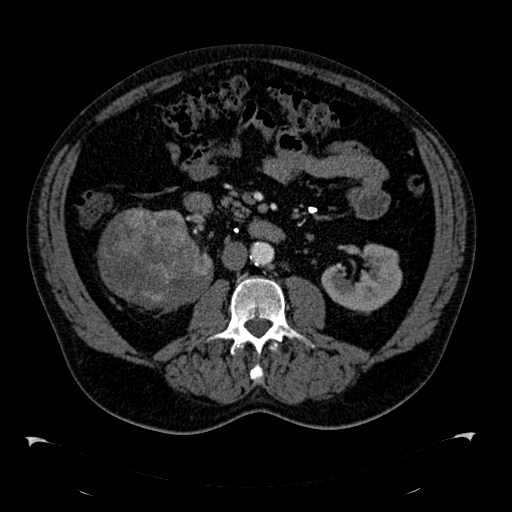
Picture 1: Axial slice of a contrast-enhanced CT, soft-tissue window (W 450, L 110), mean of 3 thin slices.
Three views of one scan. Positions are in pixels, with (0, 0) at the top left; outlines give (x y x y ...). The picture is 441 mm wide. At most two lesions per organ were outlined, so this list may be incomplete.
- Tumor in the right kidney: 105 × 86 mm; outline (136 207 150 212 171 210 177 212 184 221 189 237 212 261 215 274 212 283 201 296 170 306 146 305 114 293 101 275 97 253 100 236 110 219 121 211)
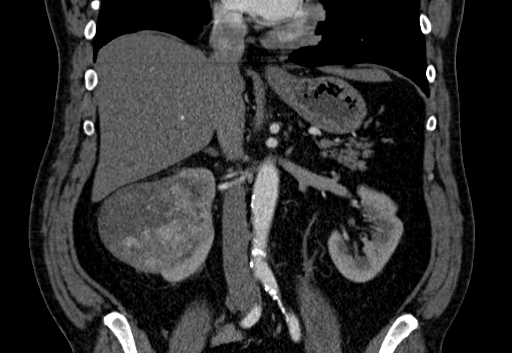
Picture 2: Coronal reformat of a contrast-enhanced CT, soft-tissue window.
- Tumor in the right kidney: 112 × 82 mm; outline (185 171 201 171 213 175 214 195 210 213 213 216 210 222 212 238 210 243 203 245 196 256 183 260 162 271 146 273 136 270 109 252 97 229 99 222 98 213 104 200 118 188 133 183 155 181)
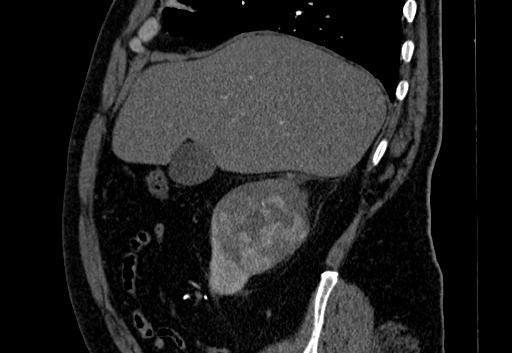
Picture 3: Contrast-enhanced CT, sagittal reformat, soft-tissue window.
- Tumor in the right kidney: 96 × 78 mm; outline (275 178 296 179 301 185 298 187 307 197 305 239 289 256 257 274 240 274 222 256 224 254 216 236 217 229 212 220 214 207 234 187 245 182)
Whole tumor in the right kidney: 105 × 86 × 99 mm (long axis, short axis, height); volume about 380 mL.
Tissue diagnosis of the tumor in the right kidney: clear cell RCC.